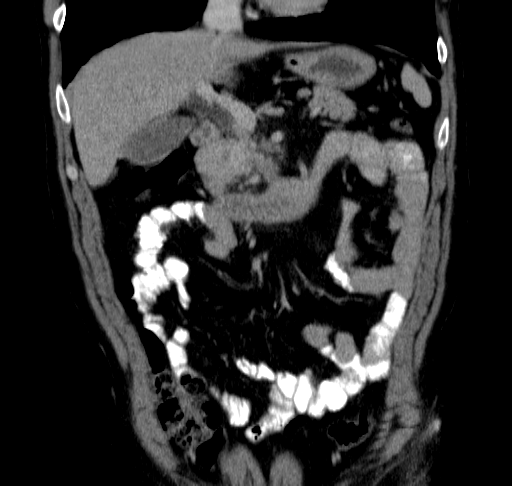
Coronal reformat of a contrast-enhanced CT, soft-tissue window (W 300, L 70).
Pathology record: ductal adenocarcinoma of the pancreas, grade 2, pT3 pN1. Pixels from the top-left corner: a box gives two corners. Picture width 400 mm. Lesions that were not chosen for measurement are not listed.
Measured lesion:
- Pancreatic head mass: 18 mm in long axis, about 30 HU; box x1=255 y1=142 x2=277 y2=153